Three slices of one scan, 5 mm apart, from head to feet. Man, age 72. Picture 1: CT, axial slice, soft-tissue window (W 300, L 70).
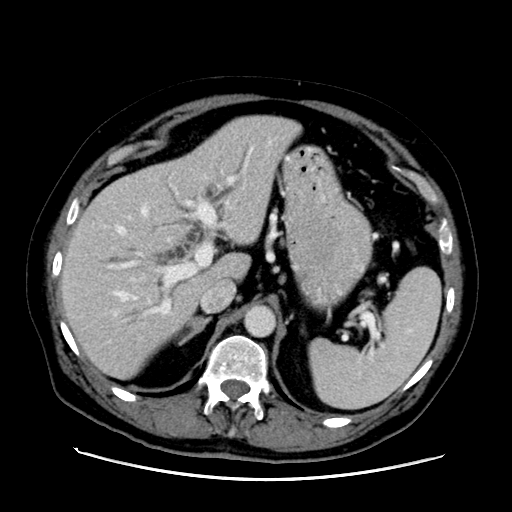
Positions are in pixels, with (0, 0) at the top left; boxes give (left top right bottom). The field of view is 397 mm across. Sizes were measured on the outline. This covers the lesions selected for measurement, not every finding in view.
The picture shows a lesion in the right adrenal gland, 13 mm in long axis; box (191 315 204 331).
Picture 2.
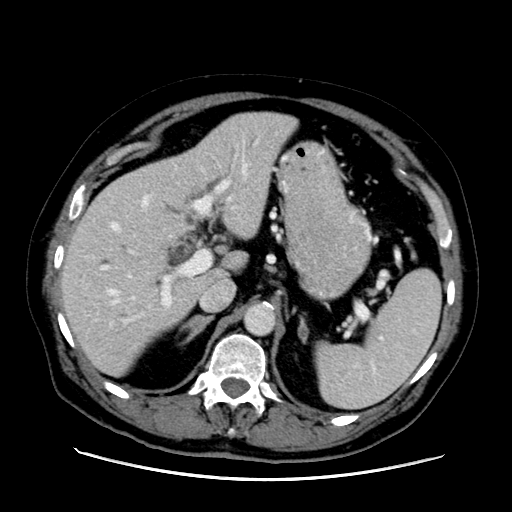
The picture shows a lesion in the right adrenal gland, 15 × 14 mm; box (189 315 206 332).
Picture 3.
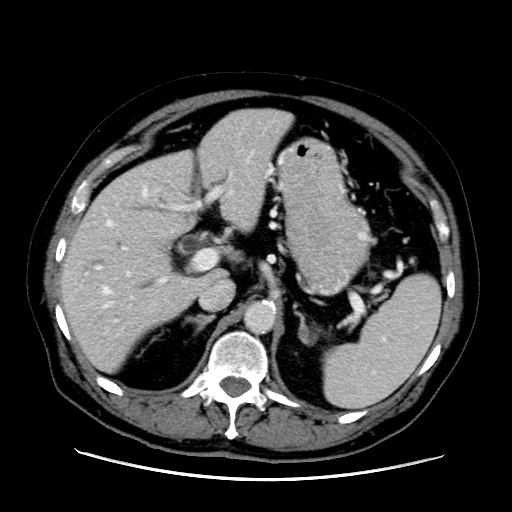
A lesion in the right adrenal gland is seen (11 mm in long axis); box (195 314 206 327).